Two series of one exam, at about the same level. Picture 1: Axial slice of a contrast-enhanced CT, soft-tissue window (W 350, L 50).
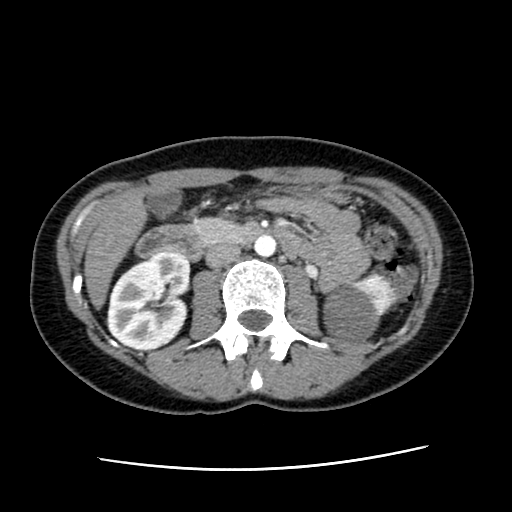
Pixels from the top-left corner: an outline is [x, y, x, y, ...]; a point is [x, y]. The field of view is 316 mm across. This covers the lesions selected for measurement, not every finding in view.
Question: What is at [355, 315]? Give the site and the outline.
Answer: Mass in the left kidney, 3.7 cm in long axis, averaging 40 HU; outline [341, 286, 353, 286, 363, 290, 370, 295, 376, 305, 378, 319, 373, 332, 368, 337, 361, 340, 350, 340, 336, 337, 327, 330, 324, 323, 323, 308, 325, 299, 332, 290].
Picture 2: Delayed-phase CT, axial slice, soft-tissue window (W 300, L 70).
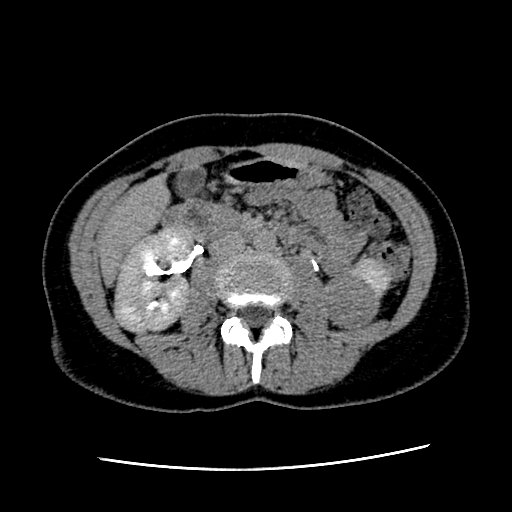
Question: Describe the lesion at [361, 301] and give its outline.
Answer: Mass in the left kidney, 3.6 × 3.4 cm, about 65 HU; outline [349, 272, 360, 275, 372, 282, 376, 290, 379, 301, 377, 311, 363, 325, 354, 327, 336, 325, 326, 313, 323, 301, 324, 288, 331, 277, 340, 273].
Mean attenuation of the mass in the left kidney: 40 HU on picture 1 and 65 HU on picture 2 (delayed phase).
Pathology of the mass in the left kidney: renal cell carcinoma of the clear cell type.